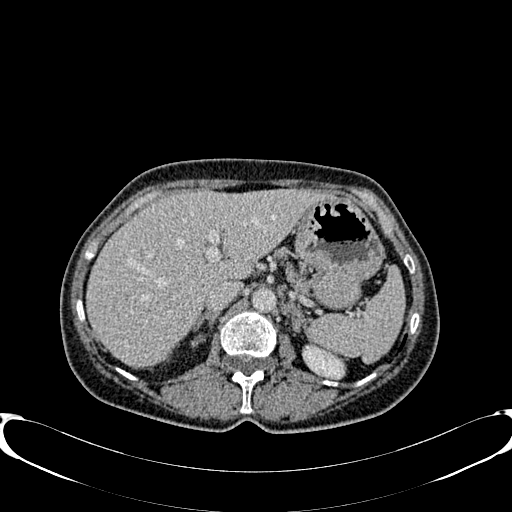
Picture 1: Axial slice of a venous-phase CT, soft-tissue window (W 350, L 50).
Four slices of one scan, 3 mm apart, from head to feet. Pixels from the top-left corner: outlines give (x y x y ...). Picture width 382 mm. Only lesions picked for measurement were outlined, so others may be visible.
Outer part of the mass in the right kidney: 13 × 6 mm; outline (199 335 205 336 202 342 194 346 191 346 191 342 195 337).
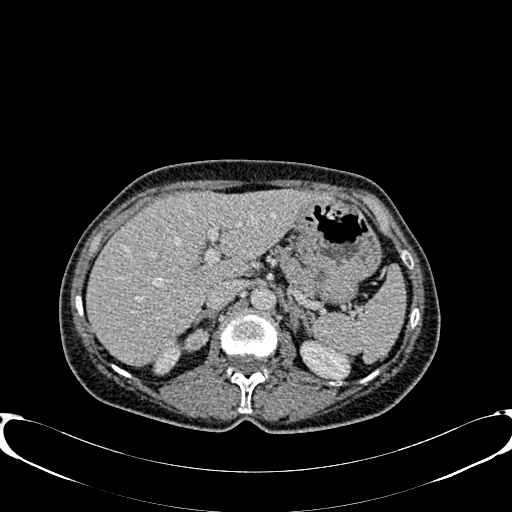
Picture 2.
Outer part of the mass in the right kidney: 21 × 13 mm; outline (198 329 206 330 208 338 204 345 194 351 185 348 184 342 188 335).
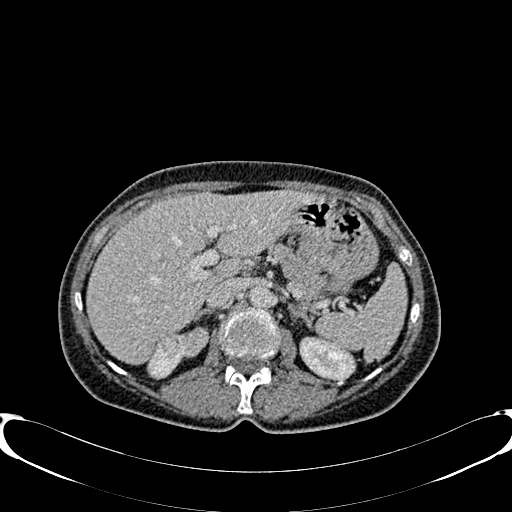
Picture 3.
The picture shows a mass in the right kidney, 29 mm in long axis, averaging 100 HU; outline (197 327 203 328 207 332 208 337 205 346 192 356 183 355 172 347 170 341 173 335 183 334).
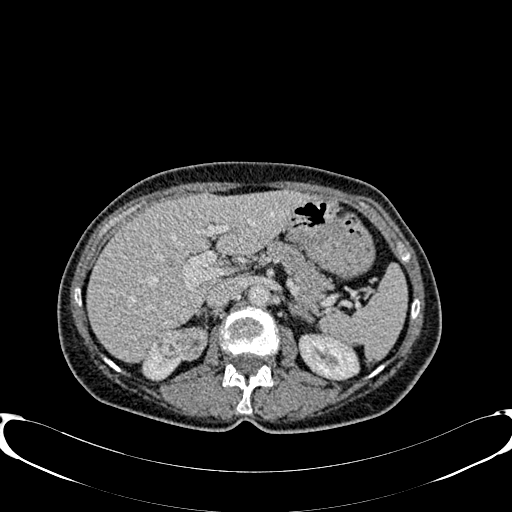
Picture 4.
The picture shows a mass in the right kidney, 37 × 24 mm, about 90 HU; outline (200 328 204 329 207 334 207 340 202 351 197 358 193 359 185 359 166 354 161 349 159 341 160 334 167 330).
The mass in the right kidney proved to be clear cell RCC.